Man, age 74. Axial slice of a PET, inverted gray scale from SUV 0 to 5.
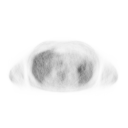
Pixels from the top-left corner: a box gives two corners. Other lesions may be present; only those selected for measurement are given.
Selected for measurement:
- Region outlined for the mass in the tail of the pancreas: mean SUV about 2.2; box x1=77 y1=63 x2=86 y2=74